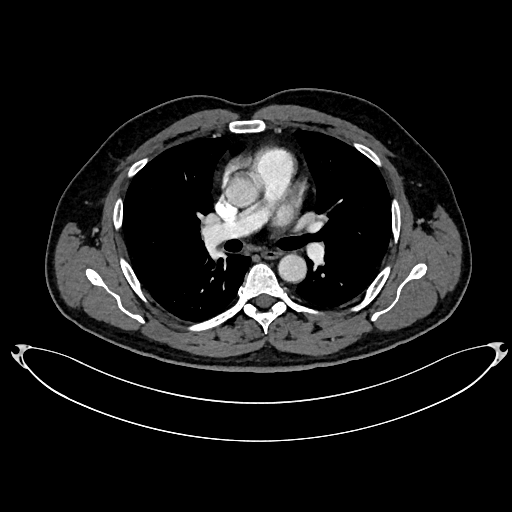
Picture 1: Arterial-phase CT, axial slice through the chest, soft-tissue window (W 400, L 90).
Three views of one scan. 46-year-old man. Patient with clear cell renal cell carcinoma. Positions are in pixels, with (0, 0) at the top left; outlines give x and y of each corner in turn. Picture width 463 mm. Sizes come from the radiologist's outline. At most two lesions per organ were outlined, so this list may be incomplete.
Selected for measurement: A mediastinal lymph node is seen (19 × 6 mm, averaging 60 HU); <outline>247 244 249 244 255 246 264 246 266 247 258 251 252 251 248 250 246 246</outline>.
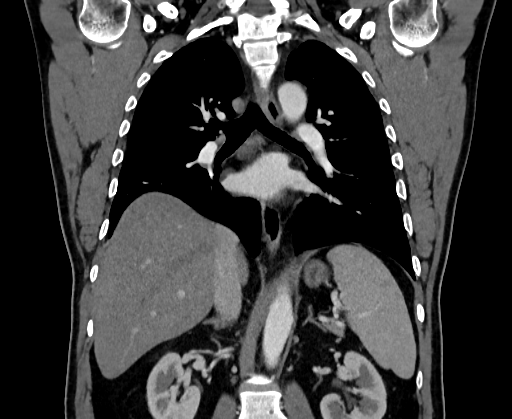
Picture 2: Contrast-enhanced CT (arterial phase), coronal reformat, soft-tissue window (W 400, L 90).
The picture shows a mediastinal lymph node, 11 mm in short axis, about 45 HU; <outline>257 134 264 139 266 143 258 146 246 145 248 138</outline>.
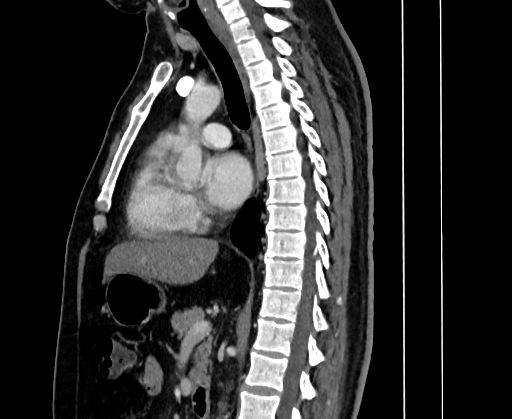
Picture 3: Sagittal reformat of an arterial-phase CT, soft-tissue window (W 400, L 90).
A mediastinal lymph node is seen (6 mm in short axis, mean 45 HU); <outline>241 134 248 135 251 142 251 147 246 145</outline>.
Over the whole scan the mediastinal lymph node measures 19 × 6 × 13 mm (long axis, short axis, height), about 0.8 mL.